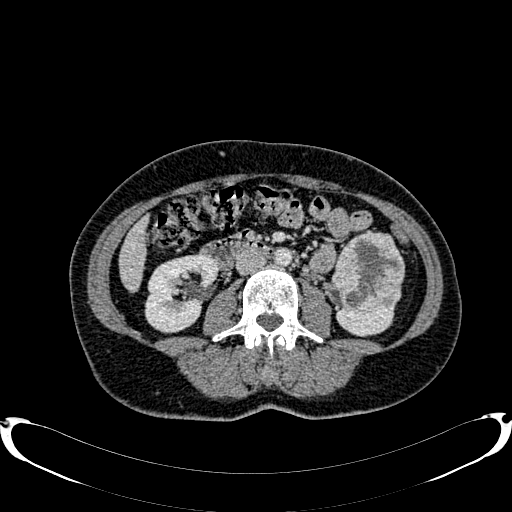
Picture 1: Axial slice of a contrast-enhanced CT (venous phase), soft-tissue window (W 350, L 50).
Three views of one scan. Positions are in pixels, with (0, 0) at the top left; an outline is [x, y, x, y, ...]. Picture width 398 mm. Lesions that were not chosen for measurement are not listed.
The picture shows a tumor in the left kidney, 6.6 × 5.3 cm; outline [368, 233, 388, 234, 404, 263, 402, 281, 394, 292, 371, 308, 347, 308, 342, 303, 335, 281, 336, 264, 341, 252, 356, 236].
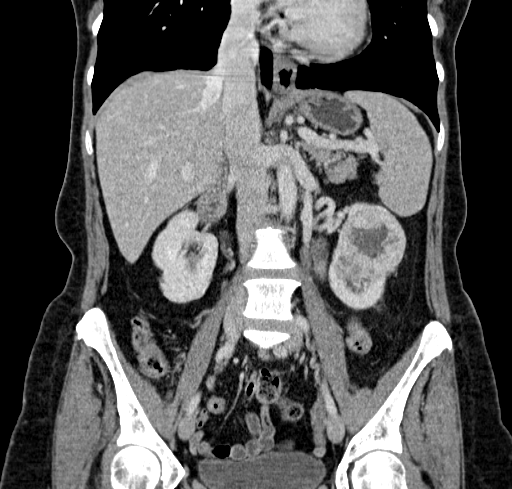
Picture 2: Contrast-enhanced CT (venous phase), coronal reformat, soft-tissue window.
A tumor in the left kidney is seen (6.2 × 5.3 cm); outline [365, 207, 374, 207, 388, 212, 397, 220, 405, 237, 404, 250, 400, 261, 380, 276, 367, 281, 354, 282, 341, 277, 335, 269, 335, 251, 342, 226, 348, 216].
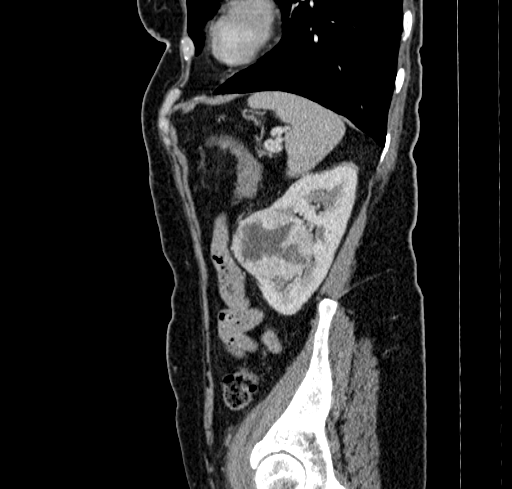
Picture 3: Contrast-enhanced CT (venous phase), sagittal reformat, soft-tissue window.
A tumor in the left kidney is seen (6.3 × 5.8 cm); outline [272, 207, 287, 207, 303, 221, 308, 240, 310, 258, 307, 265, 284, 282, 271, 281, 251, 273, 236, 258, 234, 252, 234, 241, 240, 221, 257, 211].
Whole tumor in the left kidney: 6.6 × 5.3 × 6.0 cm (long axis, short axis, height); volume about 95 mL.
Tissue diagnosis of the tumor in the left kidney: renal cell carcinoma of the clear cell type.